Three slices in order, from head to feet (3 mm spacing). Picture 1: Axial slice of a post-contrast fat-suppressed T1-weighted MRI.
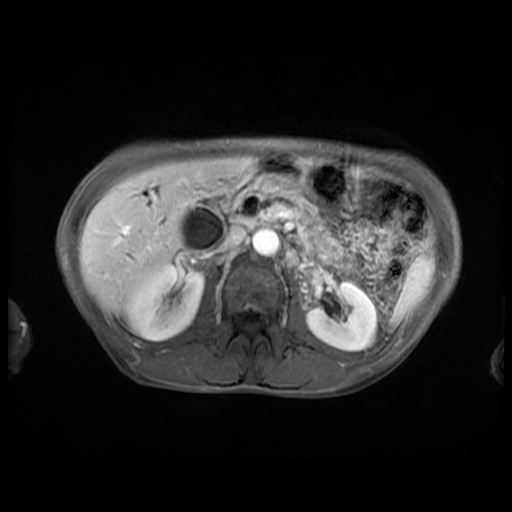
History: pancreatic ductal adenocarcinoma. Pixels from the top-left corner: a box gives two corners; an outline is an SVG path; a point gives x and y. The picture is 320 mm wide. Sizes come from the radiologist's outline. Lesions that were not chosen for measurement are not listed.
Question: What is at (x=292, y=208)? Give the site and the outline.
Answer: Edge of the outlined region along the pancreatic duct (part 1 of 2), 17 × 7 mm; outline M274 196H282L289 198L294 201L296 203V207L293 209H290L280 202L273 203L270 200L271 197Z.
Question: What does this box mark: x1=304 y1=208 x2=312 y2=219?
Answer: Edge of the outlined region along the pancreatic duct (part 2 of 2), 8 × 4 mm.
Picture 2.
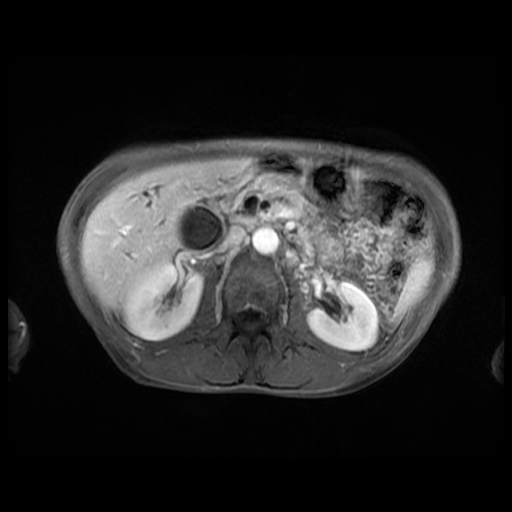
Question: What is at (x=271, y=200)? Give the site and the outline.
Answer: Outer part of the outlined region along the pancreatic duct, 16 × 7 mm; outline M275 195H284L292 200L293 206L291 208H287L279 202H271L270 198Z.
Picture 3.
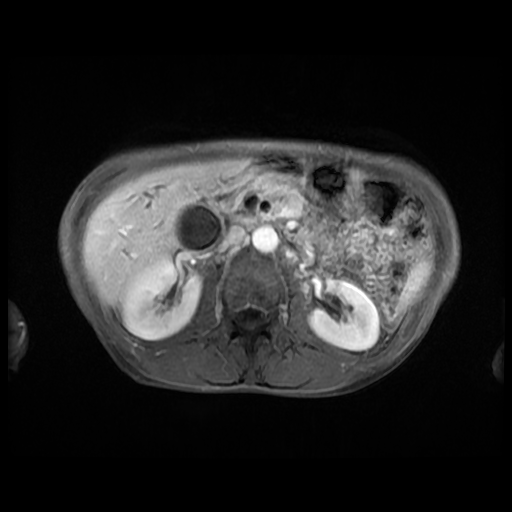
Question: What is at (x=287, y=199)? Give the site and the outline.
Answer: Outer part of the outlined region along the pancreatic duct, 12 mm in long axis; outline M278 194L286 195L289 198V201L285 203H273L270 200L272 196Z.